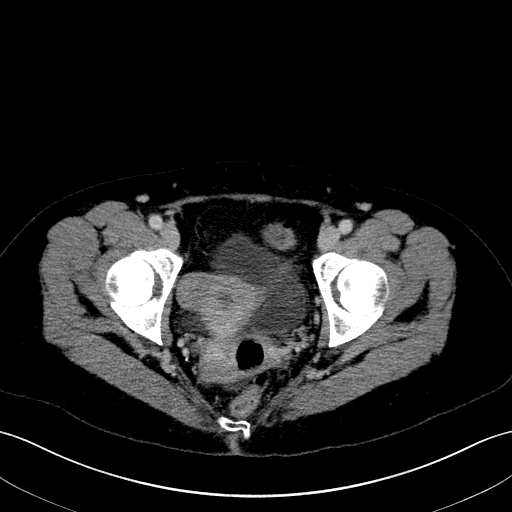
Contrast-enhanced CT, axial slice, soft-tissue window.
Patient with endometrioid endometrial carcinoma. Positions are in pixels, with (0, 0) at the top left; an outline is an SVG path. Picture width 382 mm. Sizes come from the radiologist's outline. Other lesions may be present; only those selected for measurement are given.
The picture shows the uterus with the tumor inside it, 88 mm in long axis; outline M187 272L222 274L255 282L263 289L262 302L240 329L230 347L231 378L227 382L206 383L199 375V352L210 334L198 313L182 307L176 299V284Z.